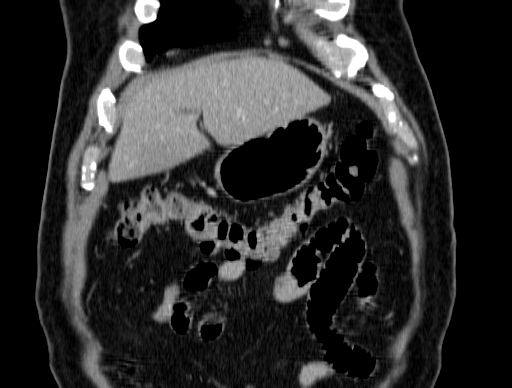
Contrast-enhanced CT, coronal reformat, soft-tissue window (W 350, L 50).
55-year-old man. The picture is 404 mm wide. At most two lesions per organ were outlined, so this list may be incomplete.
Lesion in the liver: 2.2 cm in long axis.